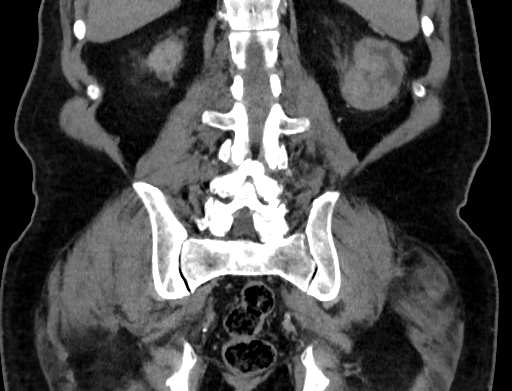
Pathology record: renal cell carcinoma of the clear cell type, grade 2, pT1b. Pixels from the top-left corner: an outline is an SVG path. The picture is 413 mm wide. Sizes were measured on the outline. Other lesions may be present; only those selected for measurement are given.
- Tumor in the left kidney: 60 × 48 mm, mean 35 HU; outline M367 37L395 45L404 65L397 94L376 109H359L351 105L341 89L345 73L354 63L353 43Z
Coronal reformat of a contrast-enhanced CT (delayed phase), soft-tissue window (W 350, L 50).